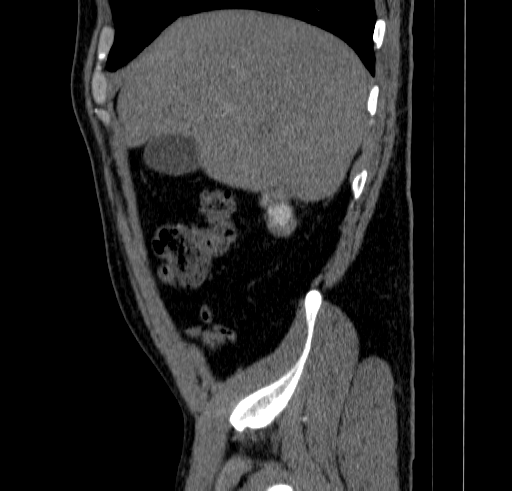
Sagittal reformat of a contrast-enhanced CT (arterial phase), soft-tissue window (W 400, L 90).
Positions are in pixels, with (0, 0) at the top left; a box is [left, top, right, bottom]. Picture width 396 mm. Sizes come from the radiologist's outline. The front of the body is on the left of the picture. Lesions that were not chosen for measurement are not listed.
A right renal mass is seen (4.1 × 2.6 cm, mean 80 HU); box [259, 186, 295, 238].
The right renal mass proved to be clear cell RCC.